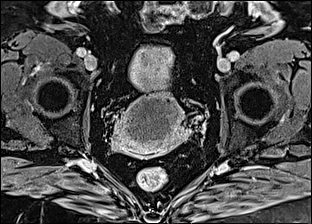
Picture 1: Post-contrast fat-suppressed T1-weighted MRI, axial slice. 279 mm wide.
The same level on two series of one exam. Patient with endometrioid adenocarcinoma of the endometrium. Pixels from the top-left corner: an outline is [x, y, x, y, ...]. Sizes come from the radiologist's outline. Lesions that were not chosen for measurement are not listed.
FINDINGS: The picture shows the uterus with the tumor inside it, 105 × 63 mm; outline [141, 45, 163, 45, 171, 47, 174, 52, 170, 90, 185, 115, 188, 130, 185, 139, 169, 151, 141, 160, 112, 149, 112, 137, 124, 110, 144, 93, 129, 79, 128, 68, 133, 53].
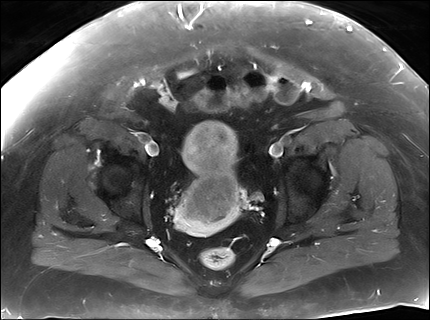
Picture 2: Post-contrast fat-suppressed T1-weighted MRI, axial slice. 403 mm wide.
FINDINGS: The uterus with the tumor inside it is seen (111 × 59 mm); outline [214, 120, 227, 125, 237, 136, 239, 146, 233, 171, 237, 184, 239, 212, 237, 219, 225, 228, 202, 237, 177, 227, 175, 211, 182, 195, 198, 177, 181, 157, 185, 139, 196, 123].